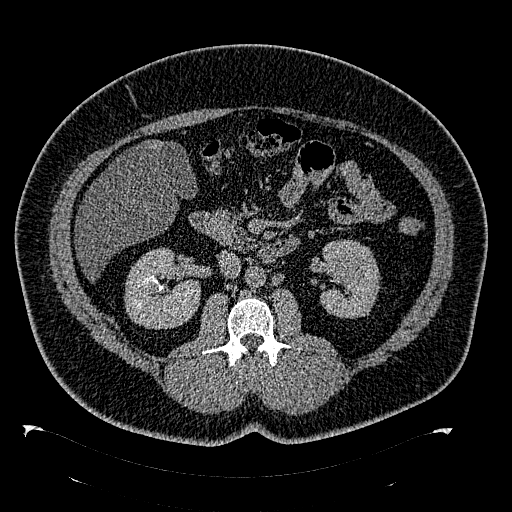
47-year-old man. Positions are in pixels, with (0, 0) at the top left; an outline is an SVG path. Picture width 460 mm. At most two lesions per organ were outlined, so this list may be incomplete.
Measured lesion: Left renal mass: 3.3 × 3.1 cm, about 55 HU; outline M344 250L357 251L361 254L365 262L364 275L360 282L355 284H343L339 282L334 277L332 272L333 259L337 253Z.
The left renal mass proved to be renal cell carcinoma of the clear cell type.
Delayed-phase CT, axial slice, soft-tissue window (W 350, L 50).